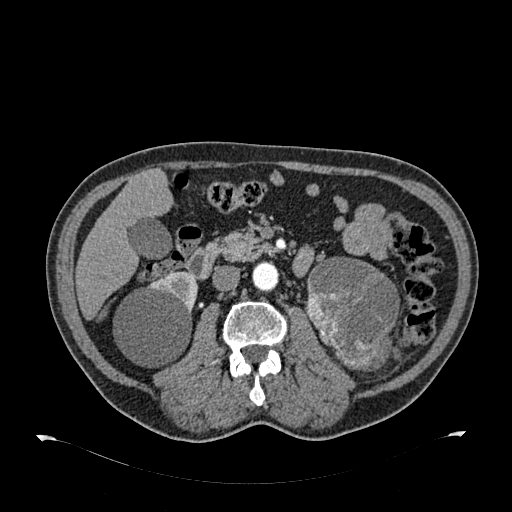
Picture 1: Arterial-phase CT, axial slice, soft-tissue window (W 400, L 40). 458 mm wide.
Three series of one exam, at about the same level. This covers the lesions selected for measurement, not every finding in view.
Measured lesion:
- Left renal mass: 96 × 81 mm, averaging 30 HU
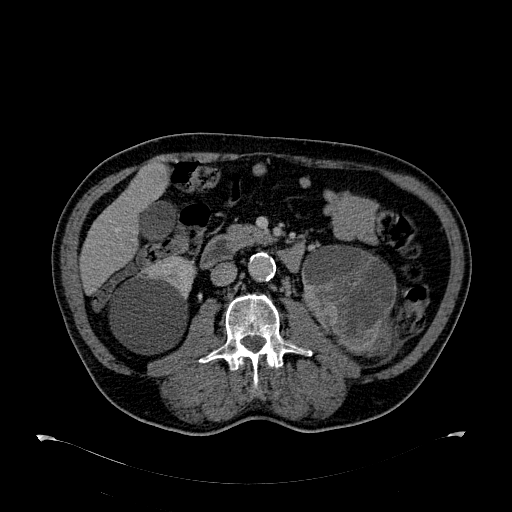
Picture 2: Contrast-enhanced CT (venous phase), axial slice, soft-tissue window (W 400, L 90), mean of 3 thin slices. 458 mm wide.
- Left renal mass: 111 × 78 mm, mean 30 HU
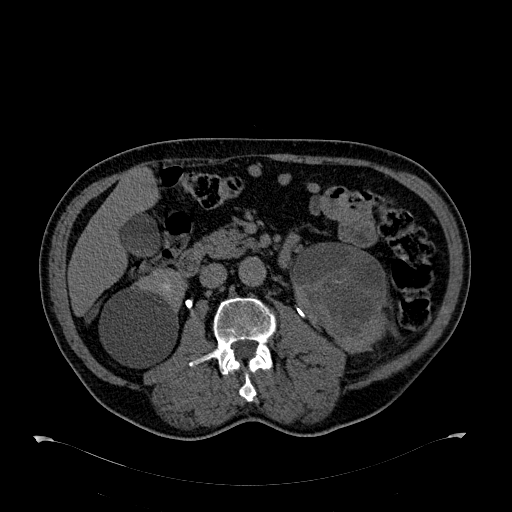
Picture 3: Delayed-phase CT, axial slice, soft-tissue window (W 450, L 110), mean of 3 thin slices. 455 mm wide.
- Left renal mass: 98 mm in long axis, averaging 25 HU
The left renal mass measures 30 HU on picture 1 (arterial phase), 30 HU on picture 2 (venous phase) and 25 HU on picture 3 (delayed phase).
Pathology of the left renal mass: clear cell renal cell carcinoma.